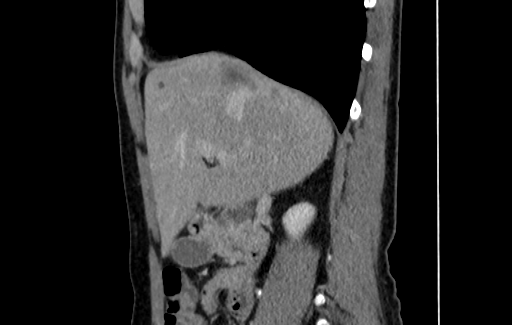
Sagittal reformat of a contrast-enhanced CT, soft-tissue window.
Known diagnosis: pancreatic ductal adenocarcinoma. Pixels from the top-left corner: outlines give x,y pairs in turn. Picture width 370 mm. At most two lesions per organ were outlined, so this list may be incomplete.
Hepatic mass: 2.9 × 2.3 cm; outline (224,61,234,61,251,66,254,68,251,70,255,72,252,74,255,78,253,80,254,83,249,84,240,93,233,93,225,84,219,82,220,79,218,77,221,69,219,68,221,67,219,65,221,64,221,62). The picture shows the edge of the hepatic lesion, 1.1 × 0.8 cm; outline (270,89,278,89,277,90,280,91,282,94,277,99,274,99,268,96,267,94,269,93,268,91,270,90).